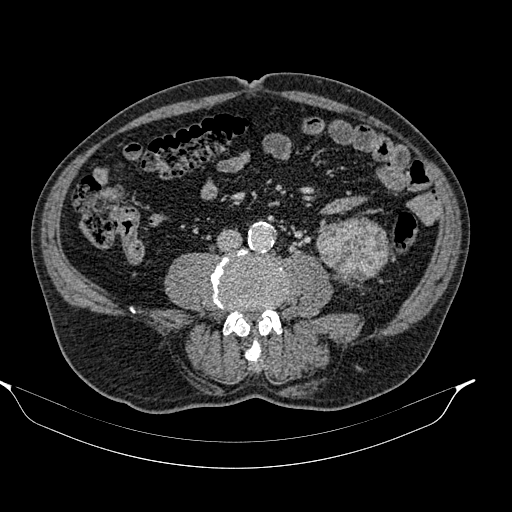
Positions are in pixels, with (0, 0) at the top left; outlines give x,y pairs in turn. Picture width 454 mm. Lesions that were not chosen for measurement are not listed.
Measured lesion: The picture shows a mass in the left kidney, 66 mm in long axis; outline (357,217,374,222,386,234,386,263,372,277,335,271,323,262,319,253,317,238,320,228).
Tissue diagnosis of the mass in the left kidney: renal cell carcinoma of the clear cell type.
Venous-phase CT, axial slice, soft-tissue window.